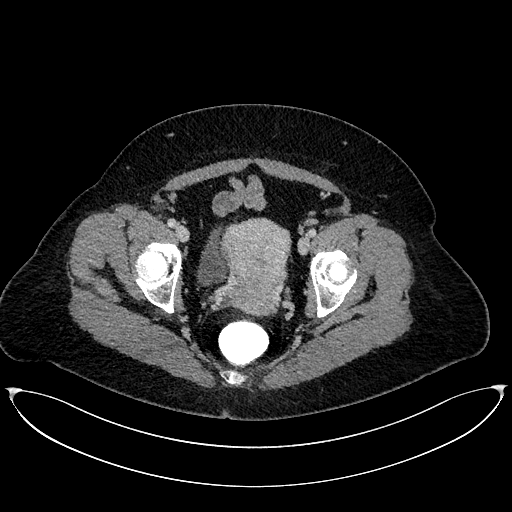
Contrast-enhanced CT (venous phase), axial slice, soft-tissue window (W 350, L 50).
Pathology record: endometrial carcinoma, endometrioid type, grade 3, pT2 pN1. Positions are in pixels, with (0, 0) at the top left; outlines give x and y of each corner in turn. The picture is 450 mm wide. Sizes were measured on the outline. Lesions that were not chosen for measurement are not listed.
[{"finding": "tumor-bearing uterus", "details": "85 mm in long axis, mean 90 HU", "outline": "<outline>252 218 268 220 286 230 289 236 285 273 278 290 279 304 273 311 260 314 246 312 228 302 226 286 230 268 221 253 221 241 225 231 231 226</outline>"}]